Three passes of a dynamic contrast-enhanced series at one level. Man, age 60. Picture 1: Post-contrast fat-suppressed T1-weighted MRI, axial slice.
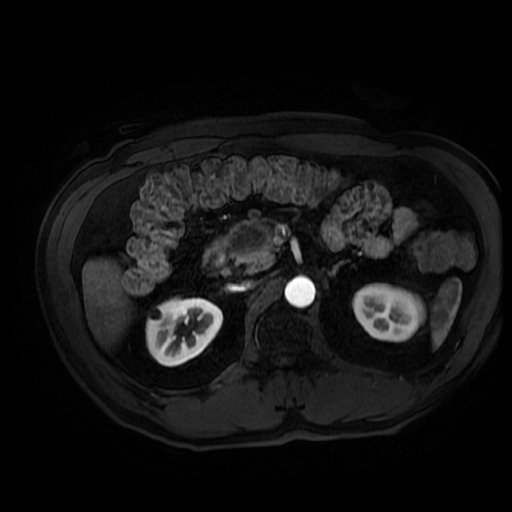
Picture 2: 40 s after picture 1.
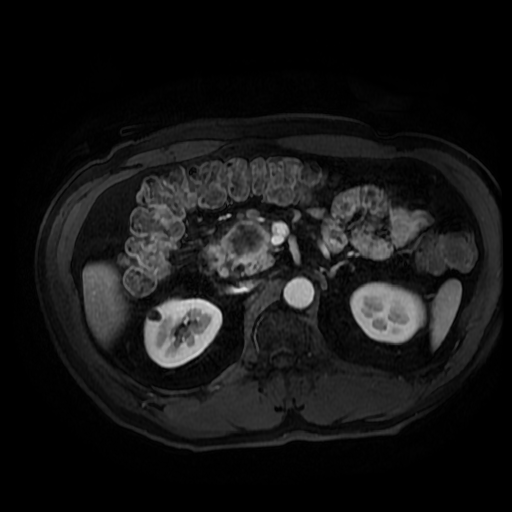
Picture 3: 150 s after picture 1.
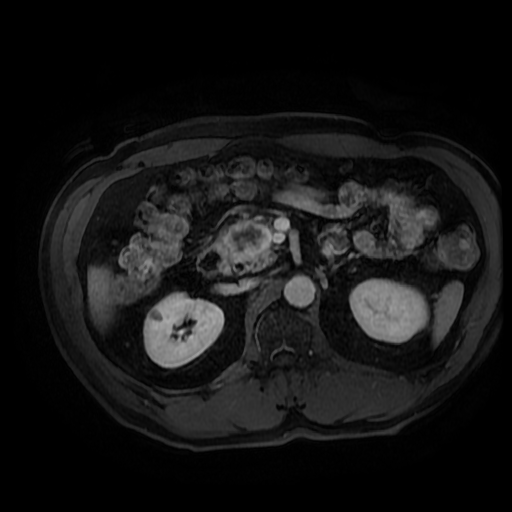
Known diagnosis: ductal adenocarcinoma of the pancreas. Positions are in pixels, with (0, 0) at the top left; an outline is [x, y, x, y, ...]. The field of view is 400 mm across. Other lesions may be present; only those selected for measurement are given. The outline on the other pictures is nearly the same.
The picture shows a mass in the head of the pancreas, 38 × 28 mm; outline [246, 221, 255, 222, 270, 229, 272, 236, 271, 241, 266, 248, 246, 257, 238, 257, 232, 255, 226, 248, 226, 234, 231, 226, 237, 223].